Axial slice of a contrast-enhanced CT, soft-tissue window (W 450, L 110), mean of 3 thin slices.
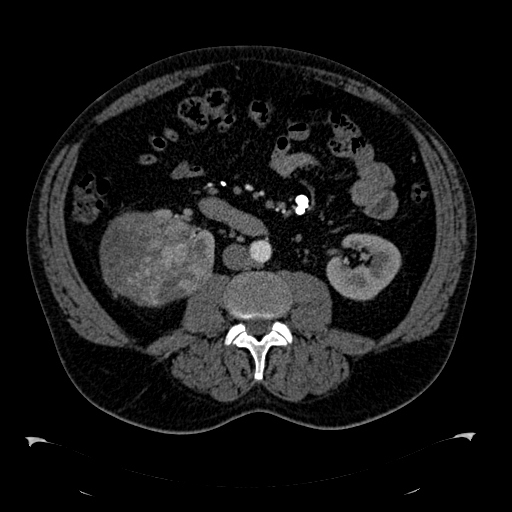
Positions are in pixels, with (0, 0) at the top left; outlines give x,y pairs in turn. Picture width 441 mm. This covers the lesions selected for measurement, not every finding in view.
FINDINGS: A tumor in the right kidney is seen (9.8 cm in long axis, about 55 HU); outline (130,213,153,215,160,218,172,234,180,237,195,235,208,243,212,257,210,274,194,291,163,304,146,305,127,299,109,287,103,272,100,248,107,229,114,220).
IMPRESSION: Pathology of the tumor in the right kidney: renal cell carcinoma of the clear cell type.